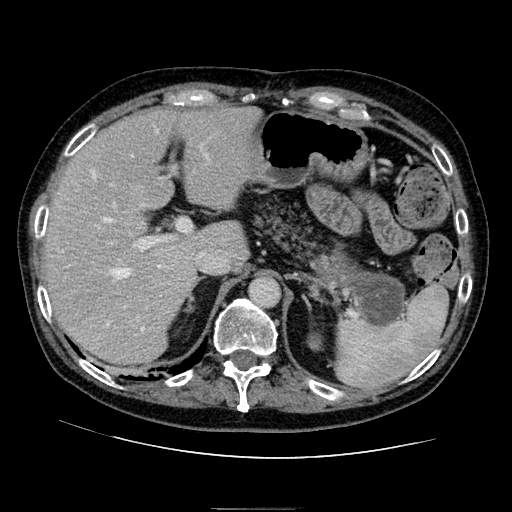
Picture 1: Axial slice of a contrast-enhanced CT (venous phase), soft-tissue window (W 360, L 60).
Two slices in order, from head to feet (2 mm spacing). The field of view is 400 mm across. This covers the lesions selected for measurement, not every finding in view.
A tumor in the pancreas is seen (8.0 × 4.2 cm, averaging 30 HU).
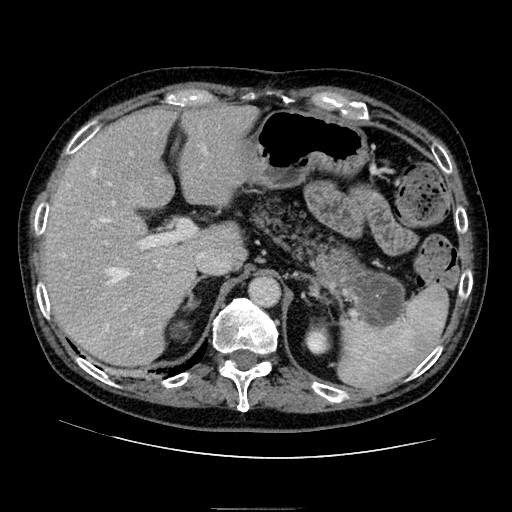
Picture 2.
The picture shows a tumor in the pancreas, 8.1 cm in long axis, averaging 40 HU.